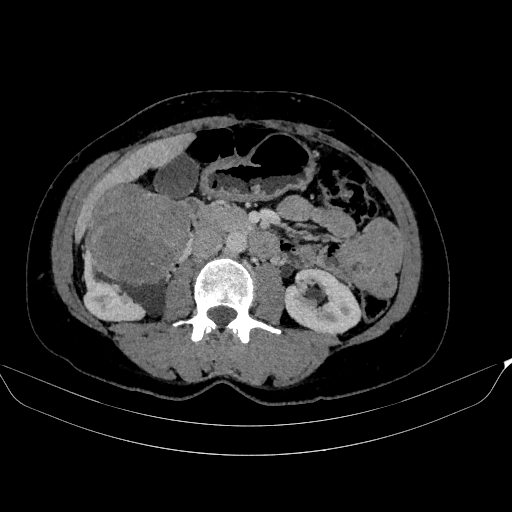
Picture 1: Axial slice of a venous-phase CT, soft-tissue window.
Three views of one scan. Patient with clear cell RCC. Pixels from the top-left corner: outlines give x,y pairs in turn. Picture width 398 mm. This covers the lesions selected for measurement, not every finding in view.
The picture shows a mass in the right kidney, 83 × 82 mm; outline (116,184,139,185,180,204,188,218,189,236,185,248,172,267,154,282,138,283,112,277,95,267,88,255,86,234,93,204,102,191).
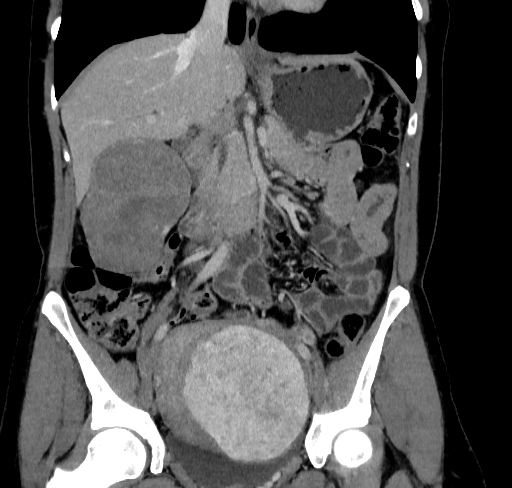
Picture 2: Contrast-enhanced CT (venous phase), coronal reformat, soft-tissue window (W 300, L 70).
A mass in the right kidney is seen (110 × 81 mm); outline (148,136,176,150,183,161,190,185,188,203,164,235,159,254,147,268,125,272,109,271,94,263,80,218,82,202,88,192,91,164,103,147,125,137).
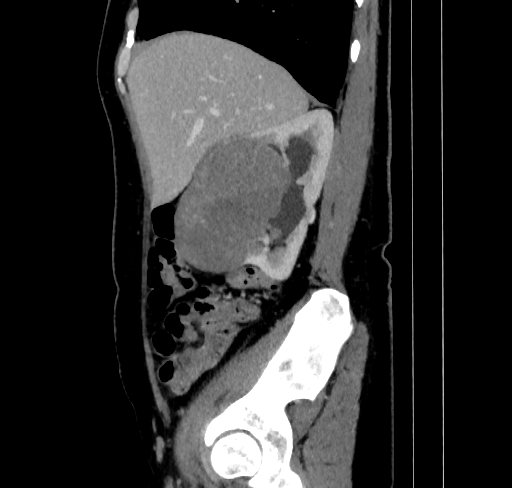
Picture 3: Contrast-enhanced CT (venous phase), sagittal reformat, soft-tissue window.
A mass in the right kidney is seen (114 × 72 mm); outline (246,134,261,137,282,162,288,178,278,209,246,244,243,265,218,272,196,268,181,254,175,216,197,164,210,145,227,136). Outer part of the right renal lesion: 15 × 7 mm; outline (269,229,279,230,282,232,278,237,268,237,263,235).
Whole mass in the right kidney: 85 × 82 mm across and 112 mm from top to bottom; volume about 360 mL. Pathologic stage pT2b, which fits its size.